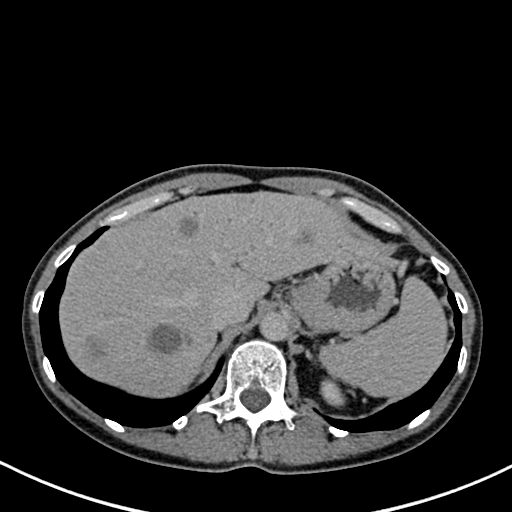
Picture 1: Axial slice of a contrast-enhanced CT, soft-tissue window.
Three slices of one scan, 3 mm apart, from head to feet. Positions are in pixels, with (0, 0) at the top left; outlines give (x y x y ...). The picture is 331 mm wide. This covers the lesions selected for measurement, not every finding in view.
FINDINGS: The picture shows a mass in the liver, 24 mm in long axis; outline (165 323 170 324 177 328 182 335 182 345 181 349 178 352 169 355 161 355 155 352 149 345 148 342 148 336 151 327 157 324).
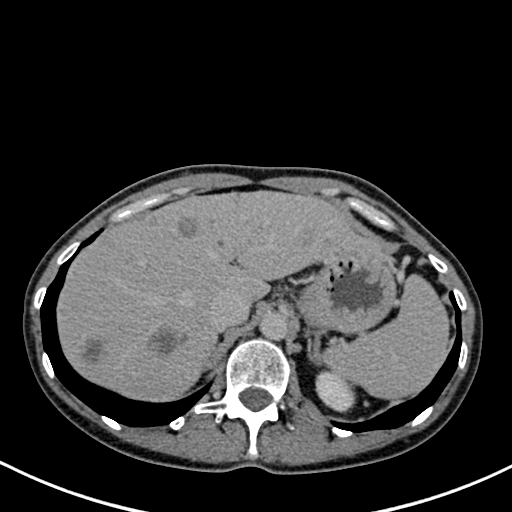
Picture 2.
FINDINGS: Mass in the liver: 22 × 20 mm; outline (158 324 169 324 177 328 180 336 180 343 179 346 173 352 170 353 160 353 152 349 149 341 149 334 154 326).
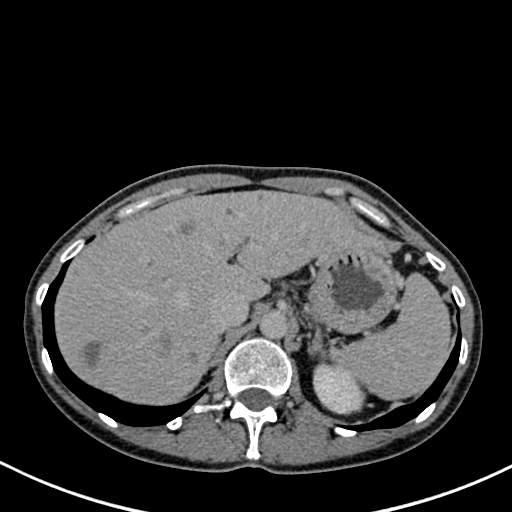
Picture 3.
FINDINGS: The edge of the mass in the liver is seen (14 mm in long axis); outline (168 328 174 331 176 335 176 342 173 346 166 348 158 344 157 334 160 330).